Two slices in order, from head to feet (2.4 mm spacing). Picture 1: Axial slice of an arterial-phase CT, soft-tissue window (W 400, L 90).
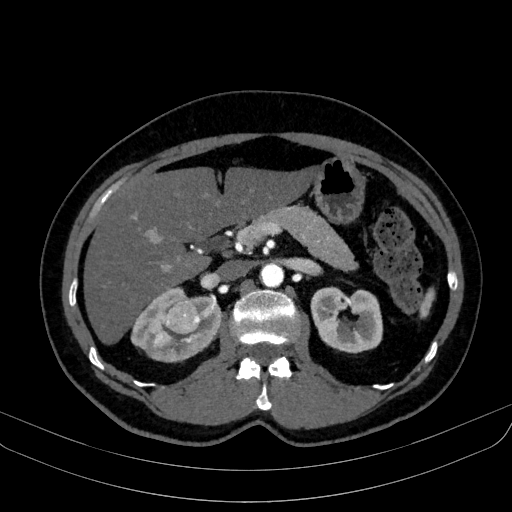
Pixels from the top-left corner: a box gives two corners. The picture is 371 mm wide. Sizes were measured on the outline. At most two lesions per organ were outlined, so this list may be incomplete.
A mass in the right kidney is seen (27 × 24 mm, averaging 145 HU); box x1=165 y1=300 x2=201 y2=333.
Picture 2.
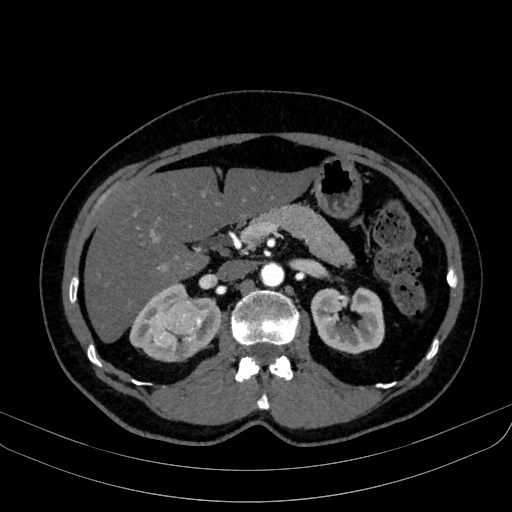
Mass in the right kidney: 31 mm in long axis, mean 145 HU; box x1=163 y1=300 x2=204 y2=334.